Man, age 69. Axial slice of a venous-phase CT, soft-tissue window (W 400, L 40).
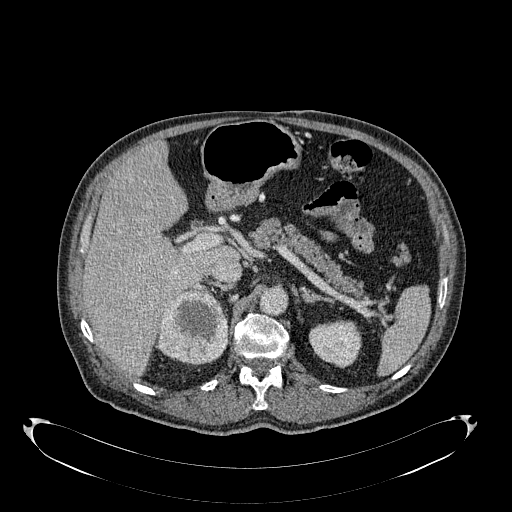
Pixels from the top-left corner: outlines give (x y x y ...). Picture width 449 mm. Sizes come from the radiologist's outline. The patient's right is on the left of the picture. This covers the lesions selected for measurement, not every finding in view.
- Mass in the right kidney: 7.0 × 6.0 cm, averaging 80 HU; outline (197 283 205 284 219 302 227 329 223 350 213 359 203 362 186 361 171 354 165 348 160 333 162 318 168 305 184 289)
Pathology of the mass in the right kidney: clear cell RCC.